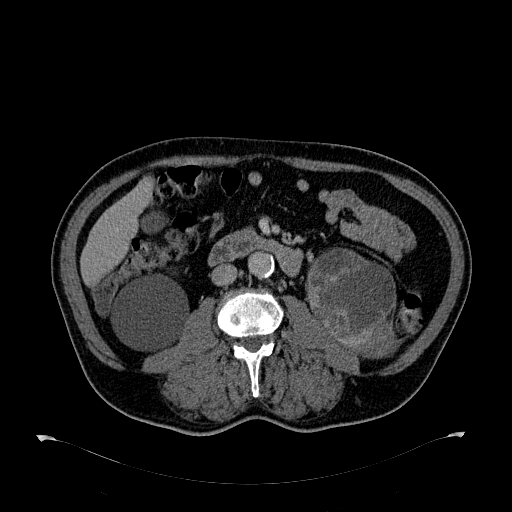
Picture 1: Venous-phase CT, axial slice, soft-tissue window (W 400, L 90), mean of 3 thin slices.
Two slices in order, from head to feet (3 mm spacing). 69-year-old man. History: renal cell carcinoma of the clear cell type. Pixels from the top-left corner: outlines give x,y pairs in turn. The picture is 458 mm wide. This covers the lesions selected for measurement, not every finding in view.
FINDINGS: A mass in the left kidney is seen (10.9 cm in long axis, averaging 25 HU); outline (330,248,350,250,377,263,394,280,397,305,392,347,389,354,381,358,363,357,350,350,319,320,309,303,306,292,309,266,318,255).
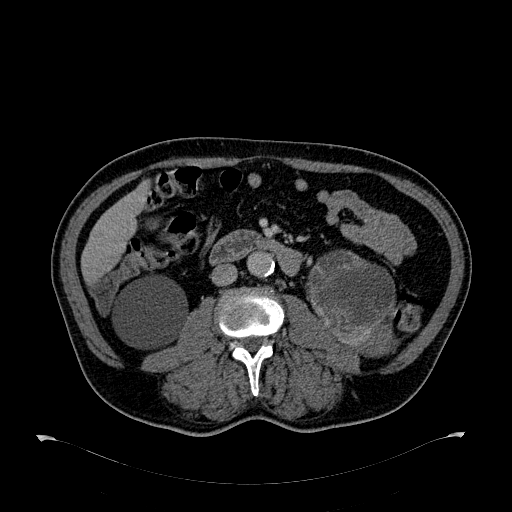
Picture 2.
FINDINGS: Mass in the left kidney: 10.4 cm in long axis, about 25 HU; outline (328,251,353,253,378,264,392,280,396,304,388,347,384,352,368,355,352,349,323,321,309,300,305,285,307,271).